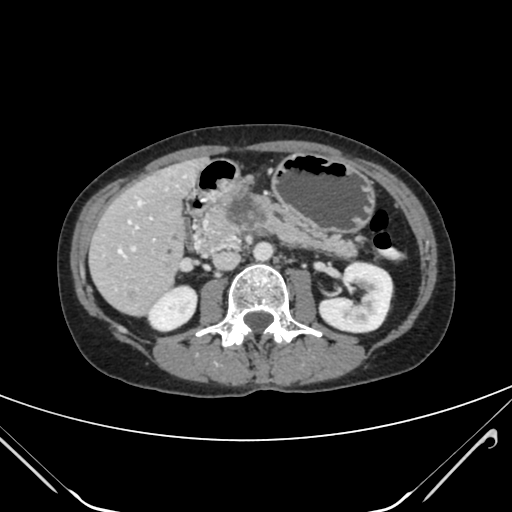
Picture 1: Axial slice of a contrast-enhanced CT, soft-tissue window (W 400, L 50).
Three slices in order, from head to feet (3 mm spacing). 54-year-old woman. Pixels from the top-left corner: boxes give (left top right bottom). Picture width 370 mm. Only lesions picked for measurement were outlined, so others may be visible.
Measured lesion: Pancreatic head mass: 32 × 26 mm, mean 45 HU; box (225 190 265 229).
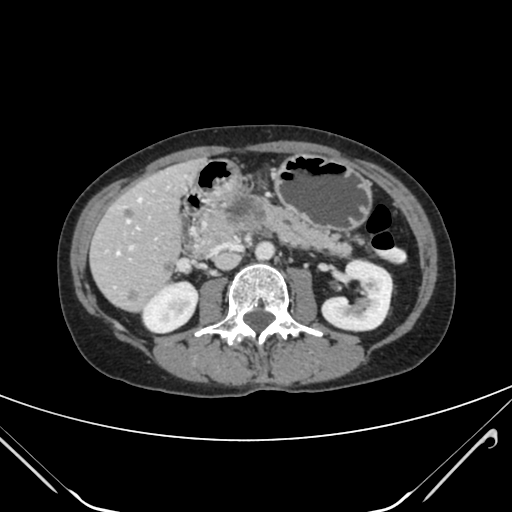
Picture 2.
A pancreatic head mass is seen (32 mm in long axis, about 55 HU); box (225 192 266 230).
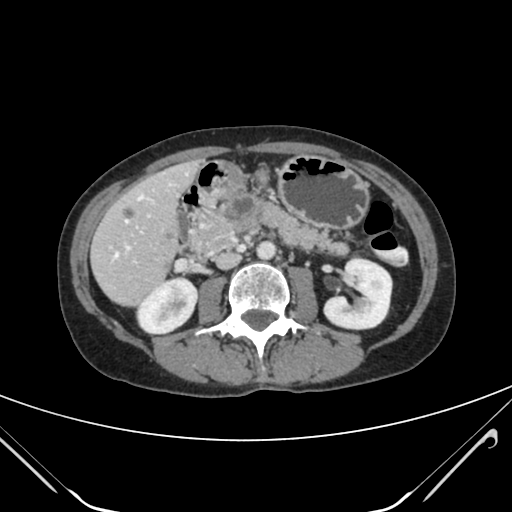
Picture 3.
Pancreatic head mass: 30 × 28 mm, about 60 HU; box (224 189 262 230).
Pathology of the pancreatic head mass: pancreatic ductal adenocarcinoma.